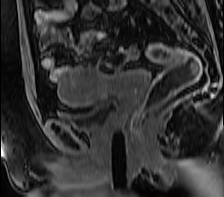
Post-contrast fat-suppressed T1-weighted MRI, sagittal reformat.
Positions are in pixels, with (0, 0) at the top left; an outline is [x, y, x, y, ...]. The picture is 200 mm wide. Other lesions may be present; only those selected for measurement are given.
- Tumor-bearing uterus: 86 × 36 mm; outline [77, 67, 96, 69, 114, 76, 139, 68, 150, 73, 149, 84, 133, 104, 120, 104, 118, 99, 111, 95, 96, 101, 94, 104, 73, 109, 61, 102, 57, 92, 59, 78]
Tissue diagnosis of the tumor in the uterus: endometrioid endometrial carcinoma.